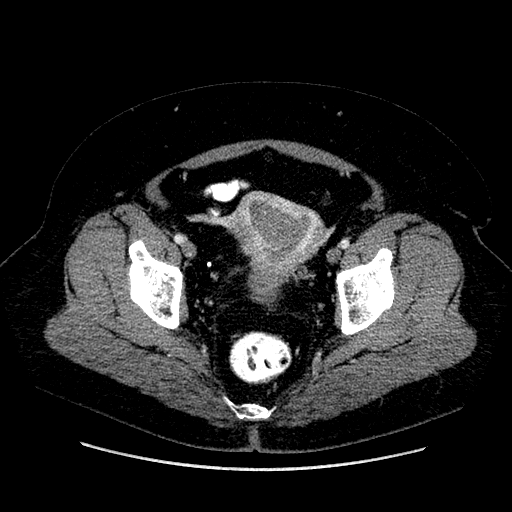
Contrast-enhanced CT, axial slice, soft-tissue window.
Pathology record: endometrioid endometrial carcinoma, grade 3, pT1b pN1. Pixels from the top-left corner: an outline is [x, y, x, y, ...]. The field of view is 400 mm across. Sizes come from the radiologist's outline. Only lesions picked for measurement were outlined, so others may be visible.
Region outlined for the mass in the uterus: outline [259, 197, 290, 213, 307, 213, 313, 220, 309, 235, 281, 265, 276, 290, 271, 300, 266, 301, 257, 300, 249, 288, 252, 276, 264, 264, 247, 215, 248, 204].